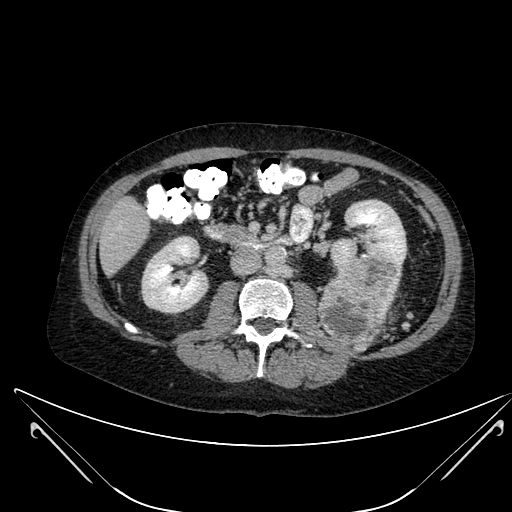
Picture 1: Contrast-enhanced CT (venous phase), axial slice, soft-tissue window (W 350, L 50).
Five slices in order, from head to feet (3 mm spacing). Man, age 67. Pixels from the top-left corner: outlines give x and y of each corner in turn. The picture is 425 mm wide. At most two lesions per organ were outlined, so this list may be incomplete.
Measured lesion: The picture shows a tumor in the left kidney, 8.3 × 5.7 cm; <outline>372 250 383 251 394 257 400 271 397 286 380 329 372 338 363 341 347 342 335 338 325 330 318 312 320 299 326 286 337 273</outline>.
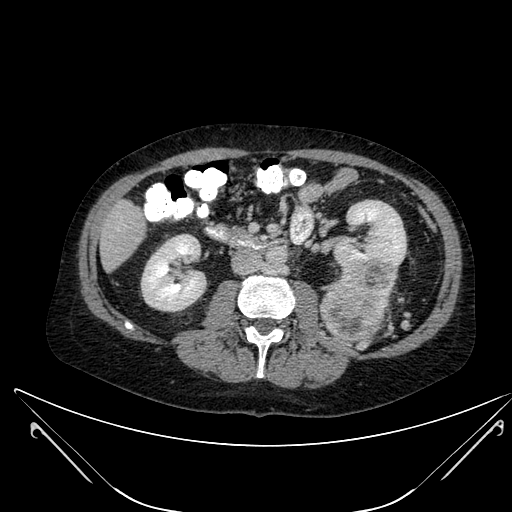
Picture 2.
The picture shows a tumor in the left kidney, 7.8 × 5.3 cm; <outline>378 255 388 259 397 270 379 328 369 336 355 340 335 336 324 324 320 312 322 300 329 287 352 263 364 257</outline>.
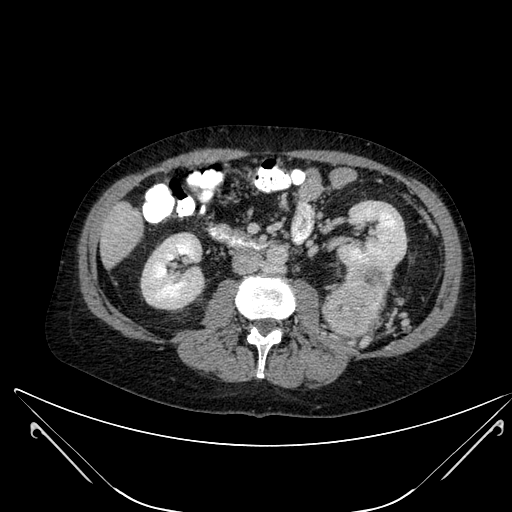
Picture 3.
Edge of the tumor in the left kidney: 7.2 × 4.5 cm; <outline>367 260 378 260 388 264 391 277 376 324 369 331 354 336 333 331 325 320 322 305 331 291 343 282 349 268</outline>.
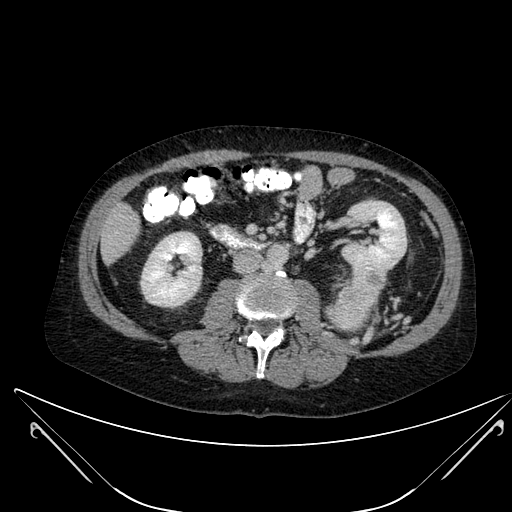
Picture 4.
Outer part of the tumor in the left kidney: 6.3 × 3.2 cm; <outline>366 265 382 267 385 271 385 281 365 322 349 331 337 328 326 316 326 306 334 303 342 288 349 284 356 268</outline>.
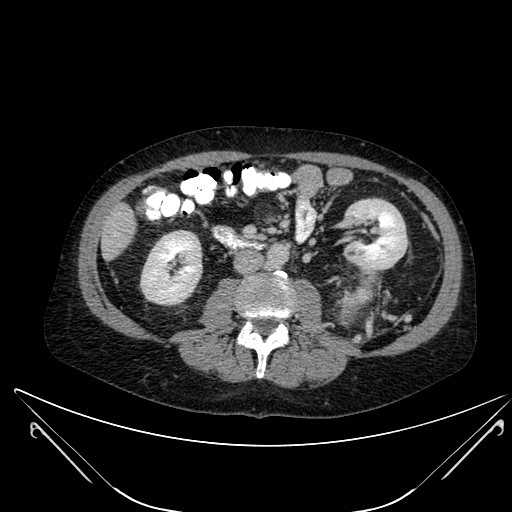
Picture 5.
Outer part of the tumor in the left kidney: 5.2 × 1.7 cm; <outline>370 271 376 273 371 299 359 309 351 323 340 324 339 319 345 295 357 288 363 274</outline>.
The tumor in the left kidney proved to be renal cell carcinoma of the clear cell type.